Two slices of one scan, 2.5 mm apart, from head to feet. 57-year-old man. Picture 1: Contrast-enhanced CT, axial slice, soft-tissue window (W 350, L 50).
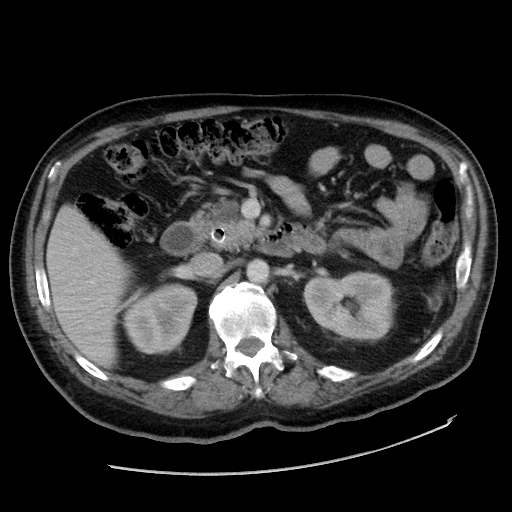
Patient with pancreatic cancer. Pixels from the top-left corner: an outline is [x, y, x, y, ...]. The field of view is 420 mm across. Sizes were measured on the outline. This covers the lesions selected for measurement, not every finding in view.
- Lesion in the pancreas: 2.3 × 1.9 cm; outline [229, 202, 237, 202, 239, 205, 240, 211, 241, 214, 244, 216, 244, 218, 241, 220, 235, 220, 231, 223, 223, 223, 220, 220, 220, 214, 219, 208, 220, 205]
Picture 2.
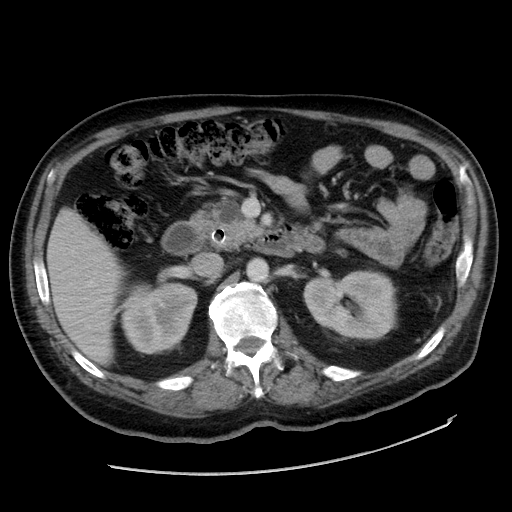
- Lesion in the pancreas: 2.9 × 2.0 cm; outline [218, 201, 232, 201, 236, 202, 239, 208, 244, 212, 246, 220, 235, 220, 230, 223, 220, 222, 219, 220, 219, 214, 215, 210, 216, 202]